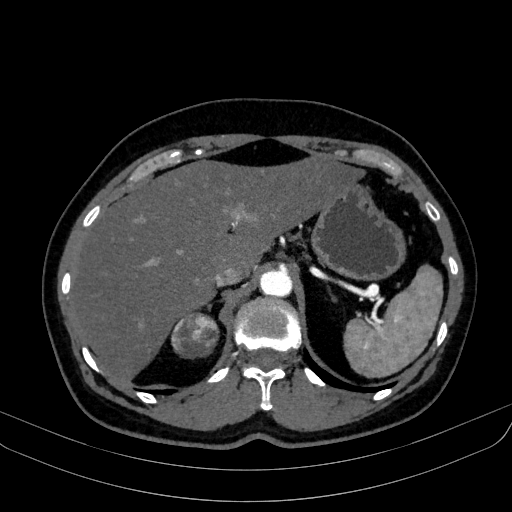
Picture 1: Axial slice of a contrast-enhanced CT (arterial phase), soft-tissue window (W 400, L 90).
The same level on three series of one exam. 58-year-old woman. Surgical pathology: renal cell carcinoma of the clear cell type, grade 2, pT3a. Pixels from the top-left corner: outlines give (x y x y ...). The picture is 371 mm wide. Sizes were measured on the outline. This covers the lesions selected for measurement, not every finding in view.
The picture shows a mass in the right kidney, 37 × 33 mm, about 55 HU; outline (192 313 200 313 210 316 215 321 218 330 217 342 213 350 206 357 200 358 182 357 174 352 171 344 172 332 177 323).
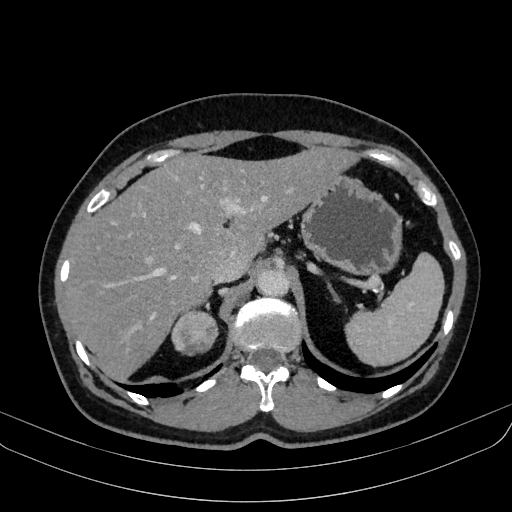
Picture 2: Axial slice of a venous-phase CT, soft-tissue window (W 350, L 50).
The picture shows a mass in the right kidney, 35 × 30 mm, mean 75 HU; outline (194 311 204 312 212 317 215 322 217 333 207 350 200 353 185 355 180 353 173 344 173 328 178 319 185 314).
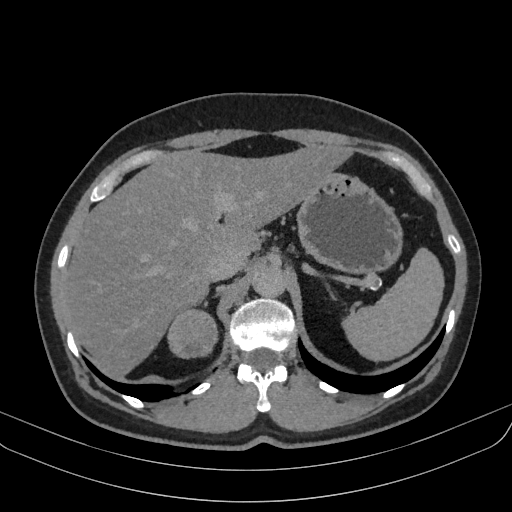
Picture 3: Axial slice of a delayed-phase CT, soft-tissue window (W 400, L 50).
Mass in the right kidney: 39 × 36 mm, mean 50 HU; outline (186 310 202 310 213 317 217 328 217 338 210 352 202 356 182 358 175 355 169 348 167 341 168 331 172 322 178 315).
Mean attenuation of the mass in the right kidney: 55 HU on picture 1 (arterial phase), 75 HU on picture 2 (venous phase) and 50 HU on picture 3 (delayed phase).